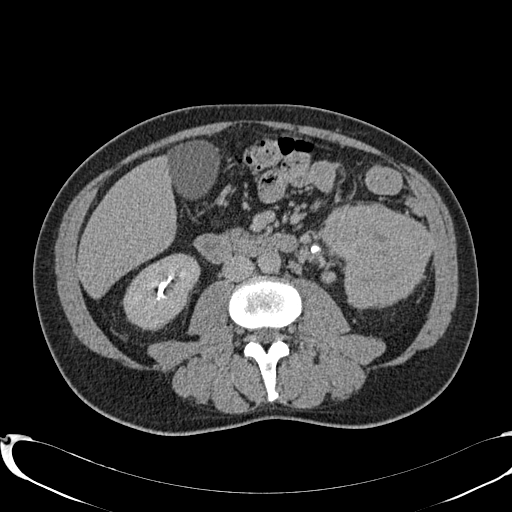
Delayed-phase CT, axial slice, soft-tissue window, mean of 3 thin slices.
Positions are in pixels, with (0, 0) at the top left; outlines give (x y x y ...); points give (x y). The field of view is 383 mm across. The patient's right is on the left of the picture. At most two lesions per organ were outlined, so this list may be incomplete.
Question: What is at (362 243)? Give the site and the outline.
Answer: Outlined region in the left kidney, 85 × 77 mm; outline (373 202 428 230 432 240 431 251 424 270 412 291 389 304 363 307 350 303 346 288 344 263 341 257 326 247 322 238 324 221 337 208 348 204).
Pathology of the tumor in the left kidney: renal cell carcinoma of the clear cell type.